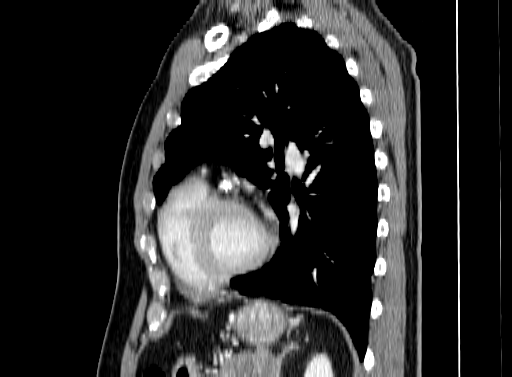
Sagittal reformat of a CT, soft-tissue window (W 350, L 50).
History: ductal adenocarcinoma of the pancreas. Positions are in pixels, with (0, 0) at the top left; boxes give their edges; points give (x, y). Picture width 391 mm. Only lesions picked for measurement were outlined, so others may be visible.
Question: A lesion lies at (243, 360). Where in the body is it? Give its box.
Answer: Part of the mass in the pancreas at the edge of the picture; box (left=225, top=353, right=273, bottom=376).